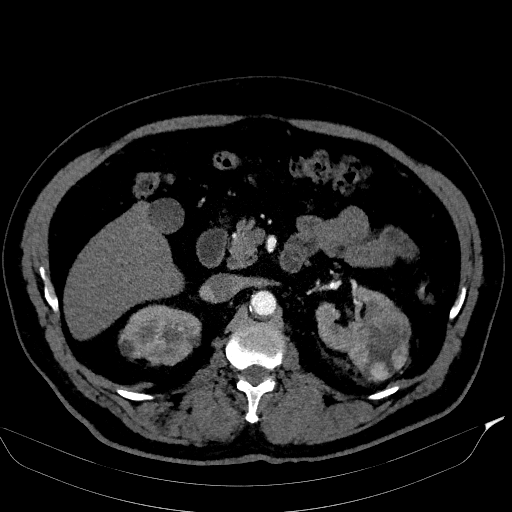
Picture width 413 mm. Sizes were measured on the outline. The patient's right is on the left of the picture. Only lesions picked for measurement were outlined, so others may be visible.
Measured lesion:
- Mass in the left kidney: 73 × 51 mm, about 40 HU
Pathology of the mass in the left kidney: renal cell carcinoma of the clear cell type.
Axial slice of an arterial-phase CT, soft-tissue window (W 300, L 70).